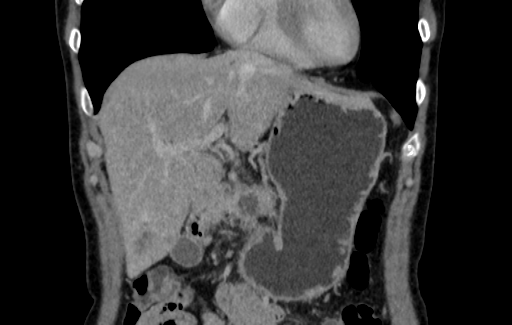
Coronal reformat of a contrast-enhanced CT, soft-tissue window (W 400, L 90).
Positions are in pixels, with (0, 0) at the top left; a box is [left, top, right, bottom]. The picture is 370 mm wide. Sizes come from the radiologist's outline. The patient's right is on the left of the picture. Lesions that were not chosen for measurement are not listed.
Tumor in the head of the pancreas: 25 × 21 mm, about 50 HU; box [234, 194, 266, 220].
The tumor in the head of the pancreas proved to be pancreatic ductal adenocarcinoma.